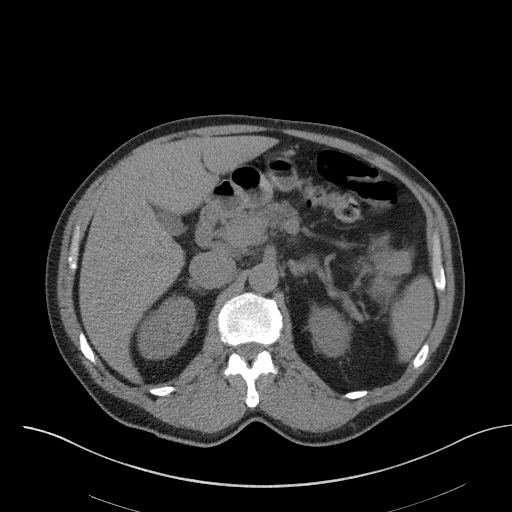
Picture 1: Axial slice of a CT without IV contrast, soft-tissue window.
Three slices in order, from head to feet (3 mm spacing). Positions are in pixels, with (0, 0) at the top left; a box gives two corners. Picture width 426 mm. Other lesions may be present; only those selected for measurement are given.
| Finding | Details | Position |
|---|---|---|
| Outer part of the tumor in the left kidney (part 1 of 2) | 9 × 8 mm | box x1=361 y1=265 x2=371 y2=273 |
| Outer part of the tumor in the left kidney (part 2 of 2) | 23 mm in long axis | box x1=369 y1=276 x2=395 y2=302 |
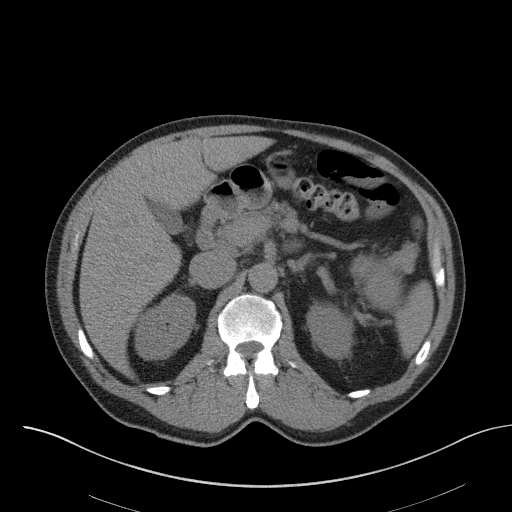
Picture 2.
- Outer part of the tumor in the left kidney: 54 × 34 mm; box x1=350 y1=254 x2=402 y2=310
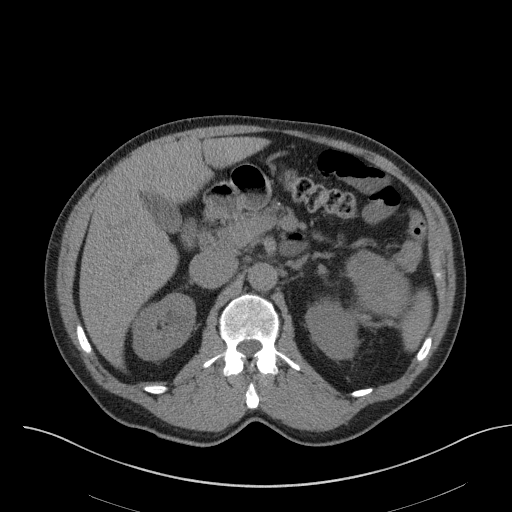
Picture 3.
- Tumor in the left kidney: 64 × 44 mm; box x1=346 y1=250 x2=411 y2=316
The tumor in the left kidney proved to be renal cell carcinoma of the clear cell type.